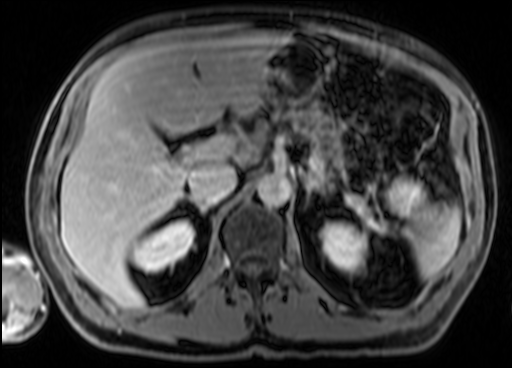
Post-contrast fat-suppressed T1-weighted MRI, axial slice.
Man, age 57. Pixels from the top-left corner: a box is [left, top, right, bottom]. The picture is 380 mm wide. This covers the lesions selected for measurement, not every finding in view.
- Outer part of the tumor in the left kidney: 3.4 cm in long axis; box [384, 176, 425, 211]